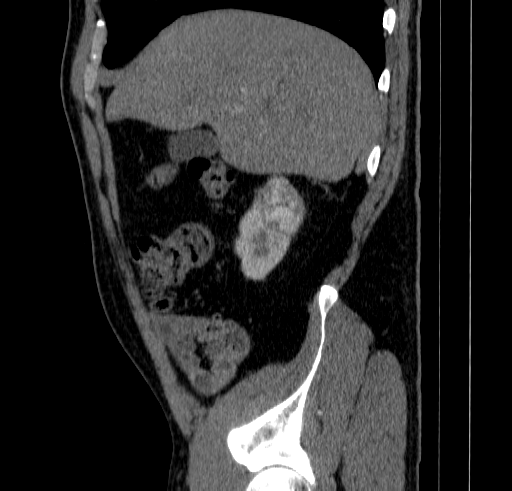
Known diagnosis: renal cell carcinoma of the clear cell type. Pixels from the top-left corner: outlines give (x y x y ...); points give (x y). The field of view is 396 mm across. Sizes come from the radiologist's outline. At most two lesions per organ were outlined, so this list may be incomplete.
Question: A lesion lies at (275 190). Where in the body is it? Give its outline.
Answer: Tumor in the right kidney, 43 × 36 mm, about 95 HU; outline (270 175 281 175 300 194 306 204 298 219 283 228 271 226 254 204 256 192).
Arterial-phase CT, sagittal reformat, soft-tissue window (W 400, L 90).